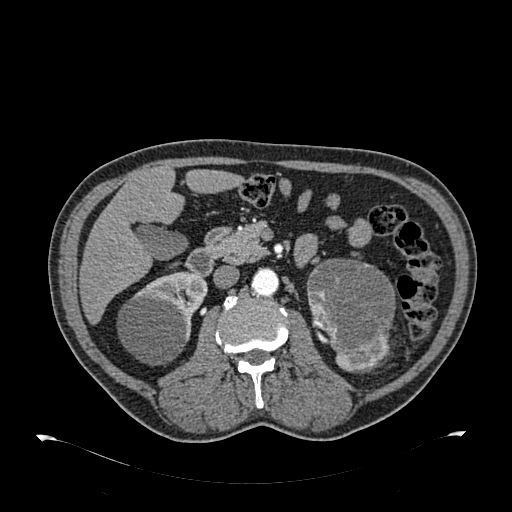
Picture 1: Contrast-enhanced CT (arterial phase), axial slice, soft-tissue window (W 400, L 40). 458 mm wide.
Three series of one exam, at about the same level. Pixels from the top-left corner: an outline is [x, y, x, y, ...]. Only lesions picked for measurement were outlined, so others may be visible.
Left renal mass: 89 × 77 mm, about 25 HU; outline [346, 258, 362, 261, 383, 272, 392, 287, 392, 319, 388, 329, 368, 349, 355, 352, 336, 350, 331, 346, 326, 332, 314, 321, 308, 302, 307, 283, 312, 270, 326, 260].
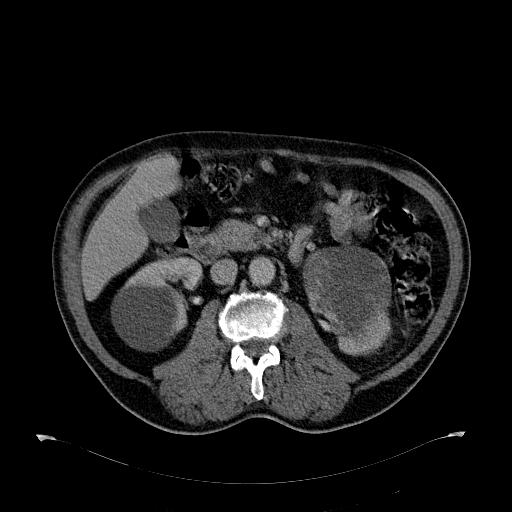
Picture 2: Axial slice of a contrast-enhanced CT (venous phase), soft-tissue window (W 400, L 90), mean of 3 thin slices. 458 mm wide.
Left renal mass: 94 × 70 mm, mean 25 HU; outline [325, 248, 363, 248, 377, 255, 387, 269, 388, 316, 381, 334, 367, 344, 357, 345, 344, 341, 306, 287, 305, 267, 313, 255].
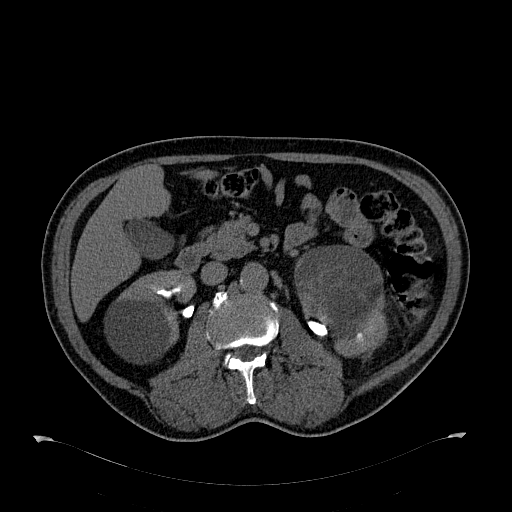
Picture 3: Delayed-phase CT, axial slice, soft-tissue window (W 450, L 110), mean of 3 thin slices. 455 mm wide.
A left renal mass is seen (85 × 73 mm, averaging 20 HU); outline [344, 244, 359, 249, 376, 264, 384, 281, 383, 289, 371, 317, 353, 334, 342, 336, 328, 330, 311, 314, 299, 297, 294, 272, 296, 261, 305, 252, 328, 245].
Mean attenuation of the left renal mass: 25 HU on picture 1 (arterial phase), 25 HU on picture 2 (venous phase) and 20 HU on picture 3 (delayed phase).
Tissue diagnosis of the left renal mass: renal cell carcinoma of the clear cell type.